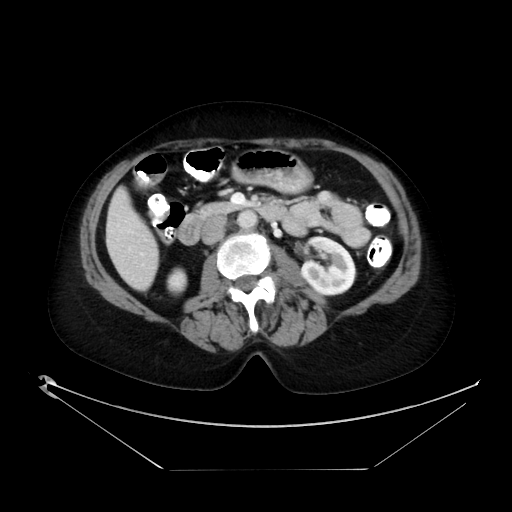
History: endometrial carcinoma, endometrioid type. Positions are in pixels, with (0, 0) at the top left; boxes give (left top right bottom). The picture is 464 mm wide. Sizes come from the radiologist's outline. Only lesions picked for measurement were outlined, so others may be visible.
- Retroperitoneal lymph node: 1.5 × 1.1 cm, averaging 0 HU; box (225 217 239 231)
Axial slice of a contrast-enhanced CT, soft-tissue window (W 350, L 50).